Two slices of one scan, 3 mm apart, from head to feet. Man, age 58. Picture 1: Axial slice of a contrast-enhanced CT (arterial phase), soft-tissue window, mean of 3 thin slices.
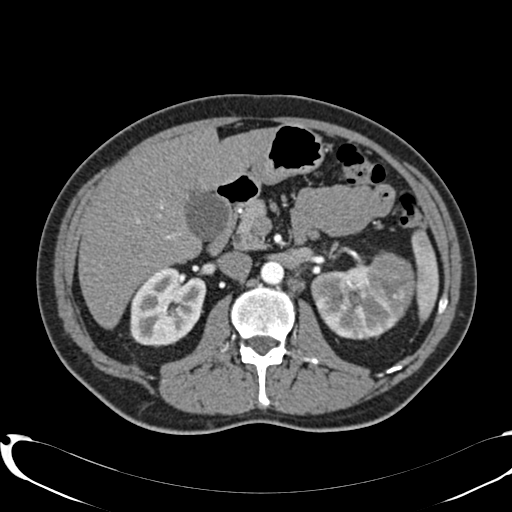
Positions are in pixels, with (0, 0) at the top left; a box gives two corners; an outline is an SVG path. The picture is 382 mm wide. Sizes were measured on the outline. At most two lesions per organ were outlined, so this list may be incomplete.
- Retroperitoneal lymph node: 1.1 cm in short axis; outline M300 278L305 282V287L302 291H293L289 285V280Z
- Outer part of the outlined region in the left kidney: 5.3 × 3.8 cm; outline M386 252L407 259L414 278L412 295L406 309L391 322L376 321L367 316L363 308L362 296L366 272L375 256Z
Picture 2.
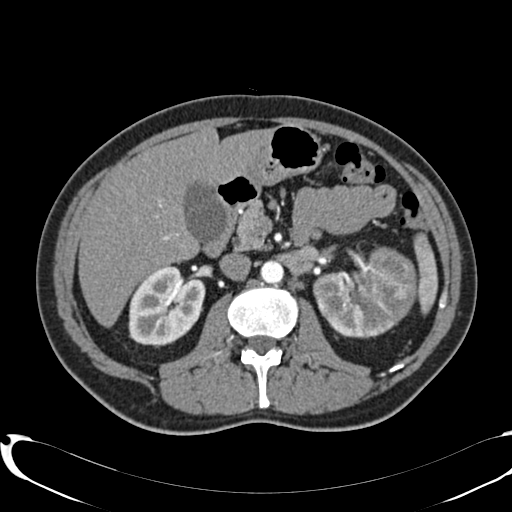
- Retroperitoneal lymph node: 0.8 cm in short axis; box x1=292 y1=281 x2=303 y2=290
- Outlined region in the left kidney: 5.9 × 4.1 cm; outline M380 248H391L403 254L409 260L415 276L414 297L410 308L398 321L387 326L373 325L366 320L360 291L371 255Z